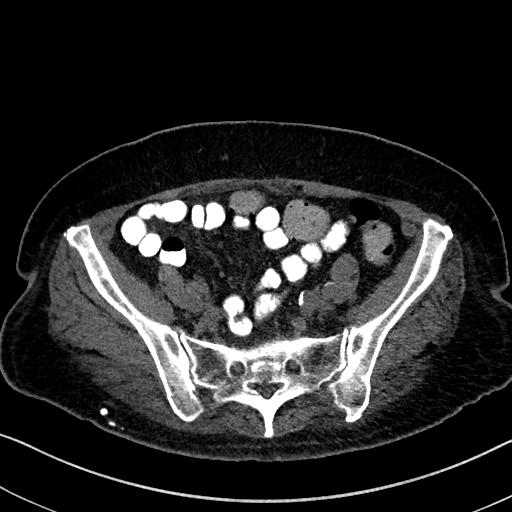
Picture 1: CT, axial slice, soft-tissue window (W 450, L 110).
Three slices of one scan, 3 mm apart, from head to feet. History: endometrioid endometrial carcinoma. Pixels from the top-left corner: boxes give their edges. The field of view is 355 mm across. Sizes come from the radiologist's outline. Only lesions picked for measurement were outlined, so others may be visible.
- Edge of the left iliac lymph node: 8 mm in short axis; box (left=320, top=302, right=335, bottom=312)
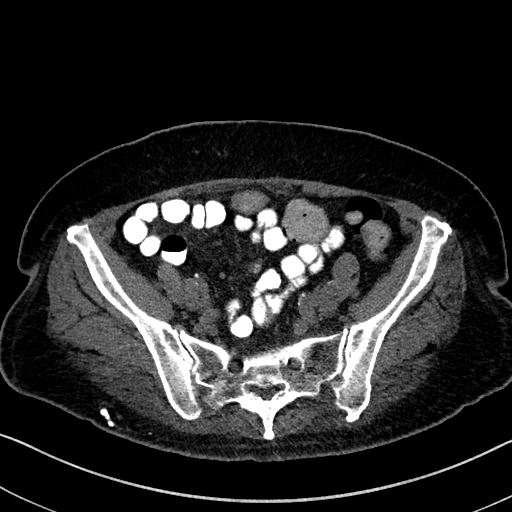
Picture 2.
- Left iliac lymph node: 13 mm in short axis; box (left=318, top=299, right=338, bottom=317)
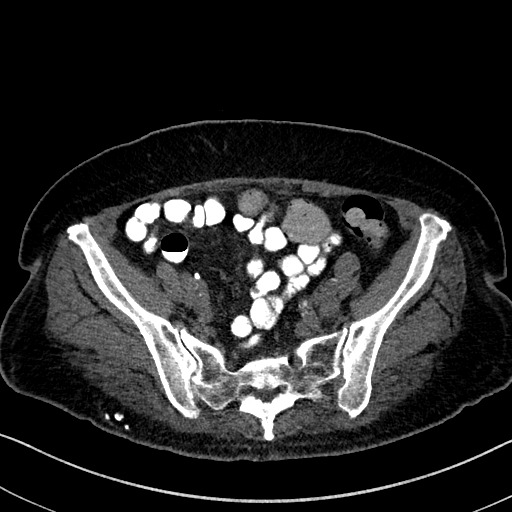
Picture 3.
- Left iliac lymph node: 18 × 13 mm; box (left=317, top=298, right=339, bottom=319)